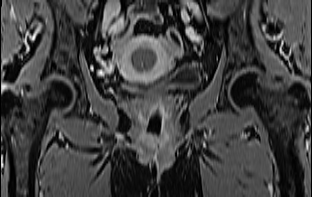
Post-contrast fat-suppressed T1-weighted MRI, coronal reformat.
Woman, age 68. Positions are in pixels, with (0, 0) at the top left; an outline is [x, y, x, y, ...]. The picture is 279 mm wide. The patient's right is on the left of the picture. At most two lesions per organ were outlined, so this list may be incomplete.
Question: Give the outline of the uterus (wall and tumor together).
Answer: Outline [143, 34, 161, 44, 170, 62, 164, 75, 149, 84, 125, 80, 121, 73, 120, 56, 124, 52, 124, 47, 131, 40], 4.6 × 4.5 cm.
Pathology of the tumor in the uterus: endometrial carcinoma, endometrioid type.